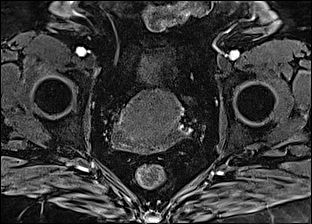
Picture 1: Axial slice of a post-contrast fat-suppressed T1-weighted MRI.
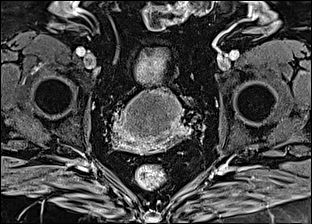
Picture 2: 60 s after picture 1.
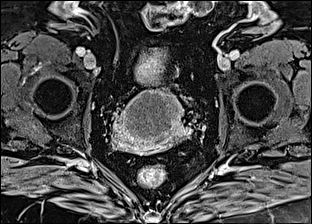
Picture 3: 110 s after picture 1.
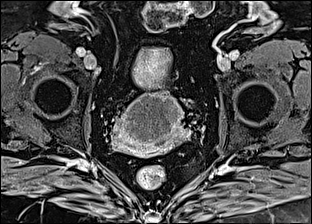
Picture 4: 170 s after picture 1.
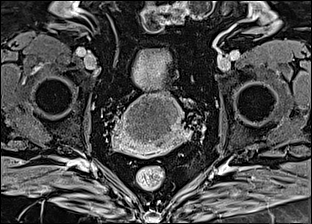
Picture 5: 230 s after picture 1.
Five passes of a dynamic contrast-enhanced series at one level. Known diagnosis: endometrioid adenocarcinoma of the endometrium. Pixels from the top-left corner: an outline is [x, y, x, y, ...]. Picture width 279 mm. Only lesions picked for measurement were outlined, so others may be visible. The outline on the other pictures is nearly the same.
[{"finding": "tumor-bearing uterus", "details": "102 mm in long axis", "outline": "[163, 47, 169, 50, 172, 59, 166, 88, 181, 108, 183, 122, 192, 135, 163, 154, 151, 158, 116, 151, 111, 141, 114, 125, 143, 91, 130, 77, 136, 56, 143, 48]"}]
Signal of the tumor-bearing uterus, relative to picture 1: 1.5× on picture 2, 1.6× on picture 3, 1.6× on picture 4 and 1.6× on picture 5.